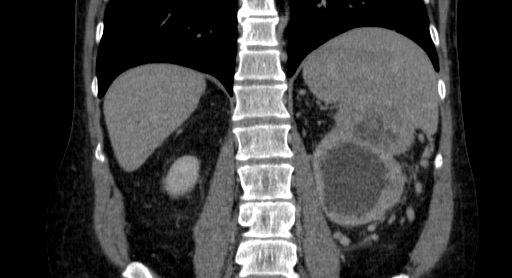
TECHNIQUE: Coronal reformat of a delayed-phase CT, soft-tissue window.
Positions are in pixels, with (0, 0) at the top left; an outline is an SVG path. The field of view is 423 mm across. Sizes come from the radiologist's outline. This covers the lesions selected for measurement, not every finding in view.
FINDINGS: Tumor in the left kidney: 11.2 cm in long axis; outline M356 97H381L401 106L412 115L417 128L412 142L401 154L393 157L401 166L403 188L401 196L383 217L354 226L335 224L327 218L319 200L312 159L314 149L334 126V115L341 103Z.
IMPRESSION: The tumor in the left kidney proved to be clear cell renal cell carcinoma.